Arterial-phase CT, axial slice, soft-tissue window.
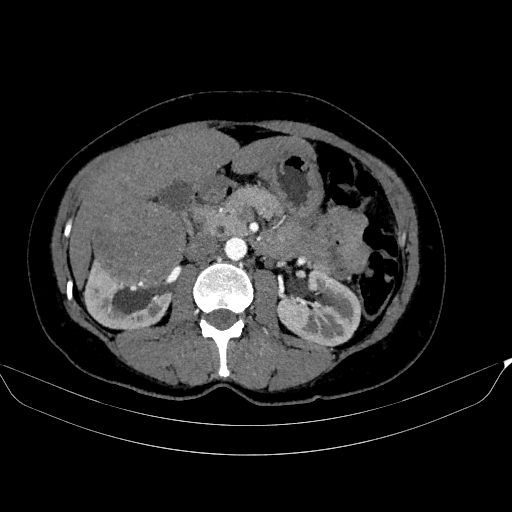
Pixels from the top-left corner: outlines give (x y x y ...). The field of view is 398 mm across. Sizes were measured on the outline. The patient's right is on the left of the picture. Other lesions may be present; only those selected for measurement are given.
- Tumor in the right kidney: 73 × 67 mm; outline (142 200 156 203 175 213 184 229 184 247 177 265 168 276 154 284 134 285 117 279 101 267 94 252 92 238 96 222 109 209 124 202)
Pathology of the tumor in the right kidney: clear cell renal cell carcinoma.